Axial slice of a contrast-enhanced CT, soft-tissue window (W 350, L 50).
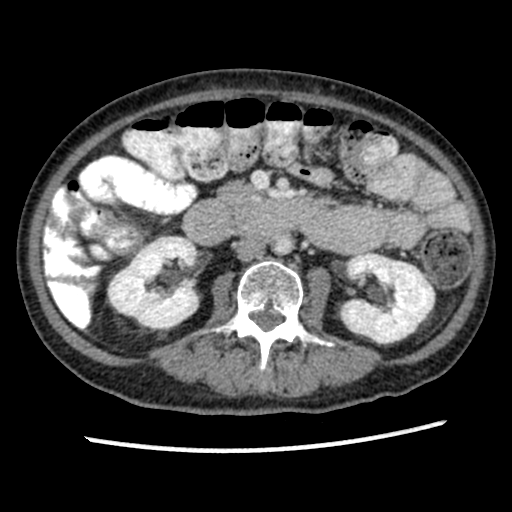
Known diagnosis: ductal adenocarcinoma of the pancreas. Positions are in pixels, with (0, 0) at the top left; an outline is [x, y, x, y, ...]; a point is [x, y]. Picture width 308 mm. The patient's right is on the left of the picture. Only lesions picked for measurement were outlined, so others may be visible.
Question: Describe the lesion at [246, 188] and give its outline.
Answer: Mass in the head of the pancreas, 24 mm in long axis, mean 85 HU; outline [236, 180, 242, 180, 251, 185, 254, 190, 252, 196, 248, 201, 235, 205, 228, 204, 218, 199, 215, 195, 219, 187].